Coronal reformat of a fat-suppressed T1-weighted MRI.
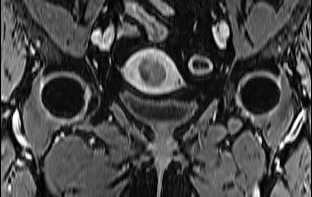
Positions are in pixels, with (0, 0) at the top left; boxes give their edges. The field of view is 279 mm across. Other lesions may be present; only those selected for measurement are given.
The picture shows the tumor-bearing uterus, 53 × 42 mm; box (left=122, top=47, right=180, bottom=95).
Tissue diagnosis of the tumor in the uterus: endometrial carcinoma, endometrioid type.